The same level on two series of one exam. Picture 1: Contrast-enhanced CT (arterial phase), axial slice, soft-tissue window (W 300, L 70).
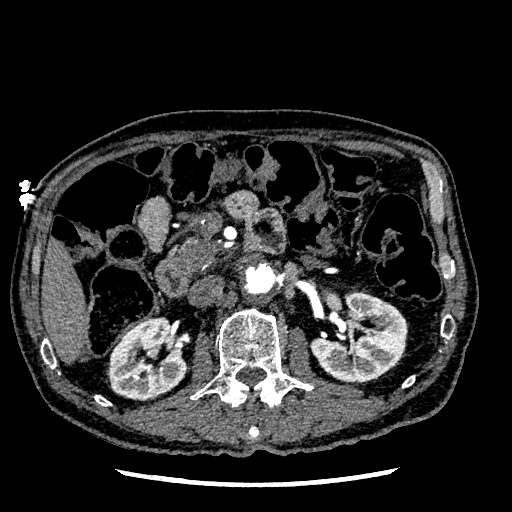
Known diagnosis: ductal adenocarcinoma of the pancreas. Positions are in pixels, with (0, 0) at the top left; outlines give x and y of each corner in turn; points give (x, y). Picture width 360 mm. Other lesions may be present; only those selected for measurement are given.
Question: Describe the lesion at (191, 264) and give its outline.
Answer: Pancreatic head mass, 26 × 22 mm, averaging 55 HU; <outline>193 240 200 240 211 244 215 249 215 256 208 267 193 272 187 271 183 267 179 257 179 251 182 246</outline>.
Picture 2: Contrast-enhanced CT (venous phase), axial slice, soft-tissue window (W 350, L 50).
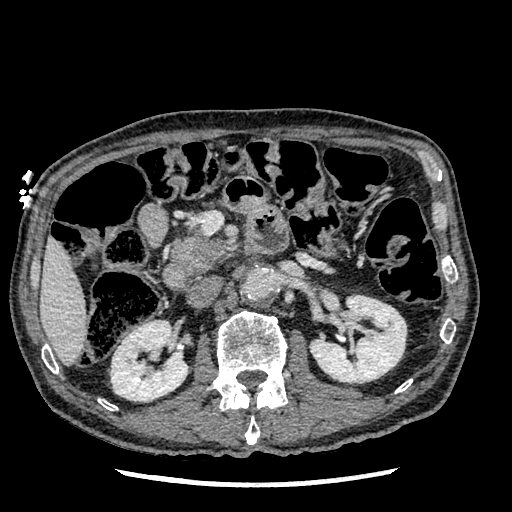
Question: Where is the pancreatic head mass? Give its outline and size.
Answer: <outline>196 239 208 239 219 243 220 247 219 252 215 260 211 264 201 264 198 263 193 259 192 254 192 243 193 240</outline>, 21 × 20 mm, about 65 HU.
The pancreatic head mass measures 55 HU on picture 1 (arterial phase) and 65 HU on picture 2 (venous phase).